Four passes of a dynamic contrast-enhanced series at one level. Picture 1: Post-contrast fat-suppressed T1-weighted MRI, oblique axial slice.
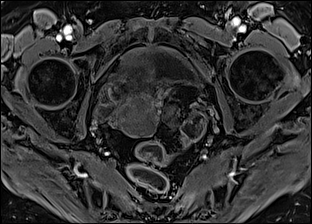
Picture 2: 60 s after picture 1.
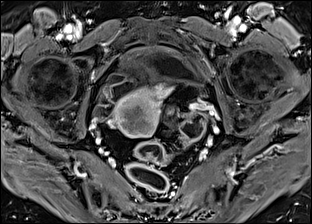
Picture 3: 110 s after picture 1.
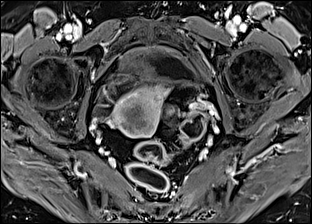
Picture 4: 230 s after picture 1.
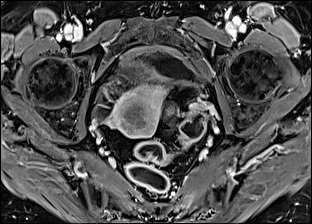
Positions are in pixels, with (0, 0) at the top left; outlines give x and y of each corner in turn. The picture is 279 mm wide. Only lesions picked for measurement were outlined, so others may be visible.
Uterus with the tumor inside it: 5.9 × 4.6 cm; <outline>143 85 163 88 165 93 158 121 150 137 130 137 108 124 108 117 116 102 127 91</outline>.
Tissue diagnosis of the tumor in the uterus: endometrioid adenocarcinoma of the endometrium.